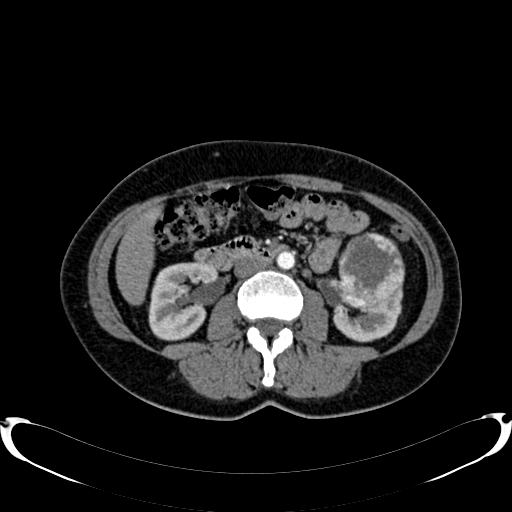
Picture 1: Axial slice of a contrast-enhanced CT, soft-tissue window (W 360, L 60), mean of 3 thin slices. 398 mm wide.
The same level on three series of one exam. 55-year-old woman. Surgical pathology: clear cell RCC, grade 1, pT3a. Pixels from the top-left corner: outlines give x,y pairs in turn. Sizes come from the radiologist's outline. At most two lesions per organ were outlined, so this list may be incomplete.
- Mass in the left kidney: 58 × 52 mm, averaging 65 HU; outline (367,233,377,233,390,239,400,254,404,270,398,287,377,306,364,306,354,302,339,280,339,259,343,249,354,239)
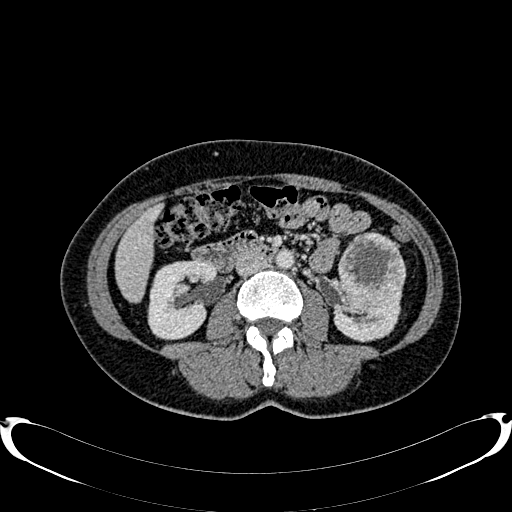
Picture 2: Axial slice of a contrast-enhanced CT (venous phase), soft-tissue window (W 350, L 50). 398 mm wide.
- Mass in the left kidney: 62 × 52 mm, averaging 70 HU; outline (364,235,382,235,390,240,404,265,404,279,399,289,386,301,369,307,353,308,340,282,339,267,342,256,356,239)
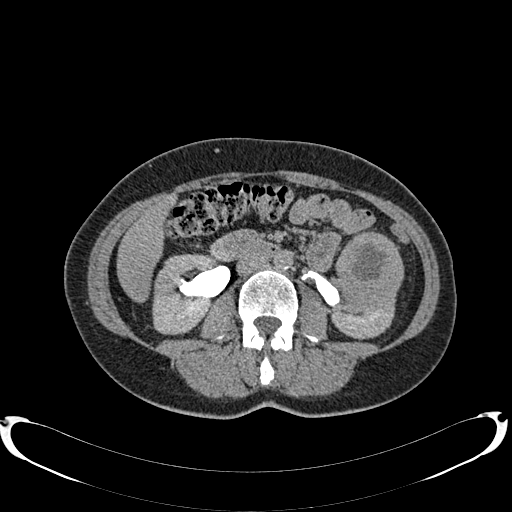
Picture 3: Axial slice of a contrast-enhanced CT (delayed phase), soft-tissue window (W 400, L 40). 401 mm wide.
- Mass in the left kidney: 62 × 54 mm, mean 50 HU; outline (362,232,375,232,390,237,399,253,404,271,402,283,385,301,369,309,357,308,348,304,340,292,336,279,338,255,350,238)
Mean attenuation of the mass in the left kidney: 65 HU on picture 1, 70 HU on picture 2 (venous phase) and 50 HU on picture 3 (delayed phase).